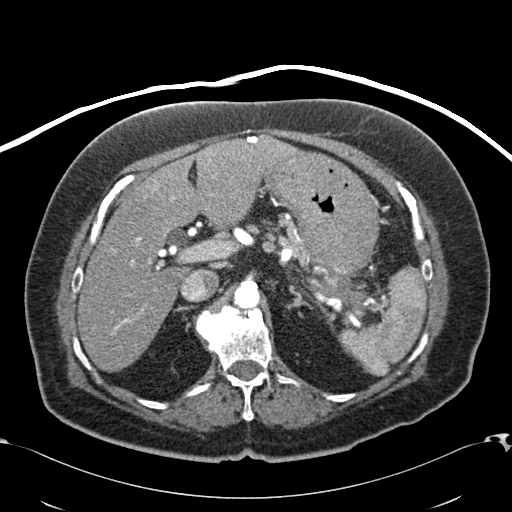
Axial slice of a contrast-enhanced CT, soft-tissue window (W 400, L 40).
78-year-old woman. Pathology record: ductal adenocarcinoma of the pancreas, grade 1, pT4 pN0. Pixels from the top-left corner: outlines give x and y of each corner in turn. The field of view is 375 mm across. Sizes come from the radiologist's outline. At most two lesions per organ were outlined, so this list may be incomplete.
Selected for measurement:
- Mass in the tail of the pancreas: 34 mm in long axis, about 50 HU; <outline>347 277 349 279 349 288 352 291 364 291 365 294 361 303 347 307 337 299 324 296 320 291 321 284 327 283 337 288 339 278</outline>